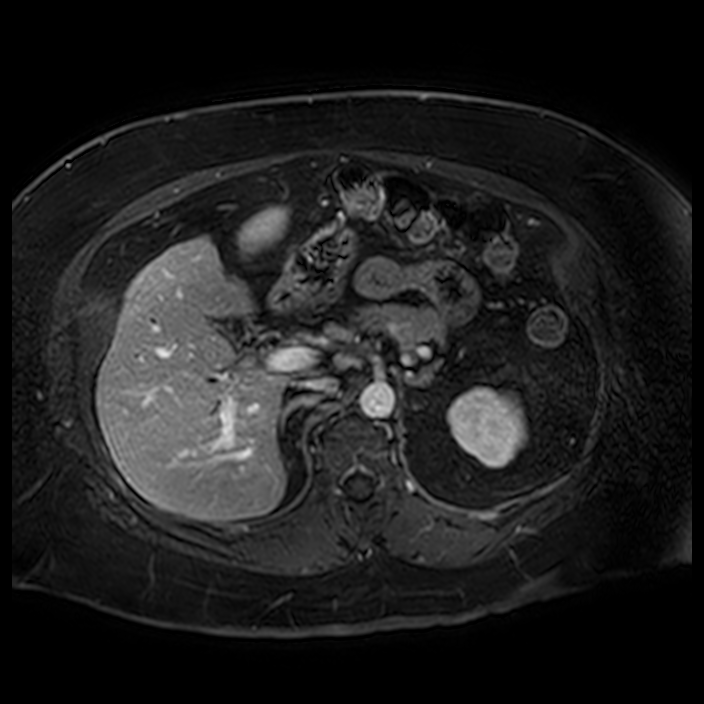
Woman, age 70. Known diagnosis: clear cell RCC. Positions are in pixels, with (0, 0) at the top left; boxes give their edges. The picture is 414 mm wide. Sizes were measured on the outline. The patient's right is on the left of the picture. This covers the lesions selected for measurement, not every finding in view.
FINDINGS: The outer part of the lesion in the left adrenal gland is seen (1.0 × 0.7 cm); box (left=420, top=368, right=431, bottom=383).
Post-contrast fat-suppressed T1-weighted MRI, axial slice.